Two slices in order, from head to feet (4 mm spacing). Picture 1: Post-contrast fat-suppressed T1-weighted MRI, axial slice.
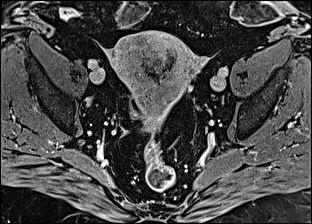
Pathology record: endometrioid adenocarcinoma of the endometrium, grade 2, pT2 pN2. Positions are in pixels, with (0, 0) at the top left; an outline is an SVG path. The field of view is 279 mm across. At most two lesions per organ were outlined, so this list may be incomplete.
FINDINGS: Uterus (wall and tumor together): 91 mm in long axis; outline M147 30L164 31L175 36L191 48L199 67L164 118L161 128L156 131L146 129L140 111L110 62L119 38Z.
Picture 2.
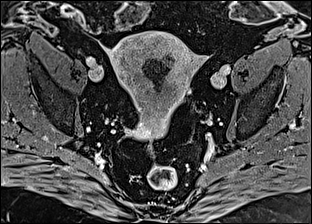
FINDINGS: The uterus (wall and tumor together) is seen (100 × 75 mm); outline M161 31L175 35L187 46L192 57V75L185 93L172 113L166 135L141 140L134 135L140 117L138 110L119 83L110 56L112 49L125 37L141 32Z.